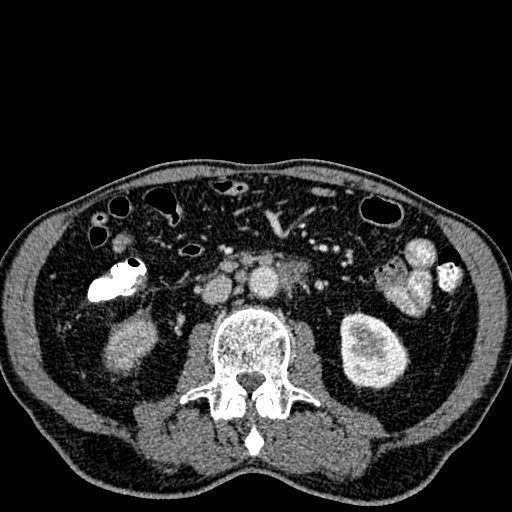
Picture 1: Axial slice of a contrast-enhanced CT (venous phase), soft-tissue window (W 360, L 60).
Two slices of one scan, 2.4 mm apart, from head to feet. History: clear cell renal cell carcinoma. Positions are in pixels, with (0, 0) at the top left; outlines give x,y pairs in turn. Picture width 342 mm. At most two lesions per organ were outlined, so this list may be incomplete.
FINDINGS:
1. The picture shows the edge of the outlined region in the right kidney, 4.6 × 2.9 cm; outline (135,313,147,313,157,329,154,346,128,369,106,368,103,362,103,352,114,326).
2. Outer part of the para-aortic lymph node: 0.9 × 0.6 cm; outline (301,261,308,264,304,269,297,269,295,266,296,262).
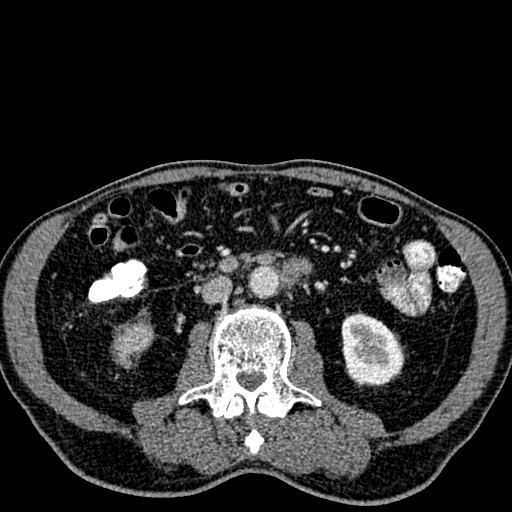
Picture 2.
FINDINGS:
1. Edge of the outlined region in the right kidney: 3.7 cm in long axis; outline (138,318,147,318,150,320,155,332,152,344,129,363,124,365,117,364,113,359,111,351,112,342,115,335,122,327).
2. Para-aortic lymph node: 2.0 × 1.3 cm, mean 65 HU; outline (302,257,310,260,312,268,311,271,308,273,295,275,287,273,284,269,283,264,285,260,290,258).